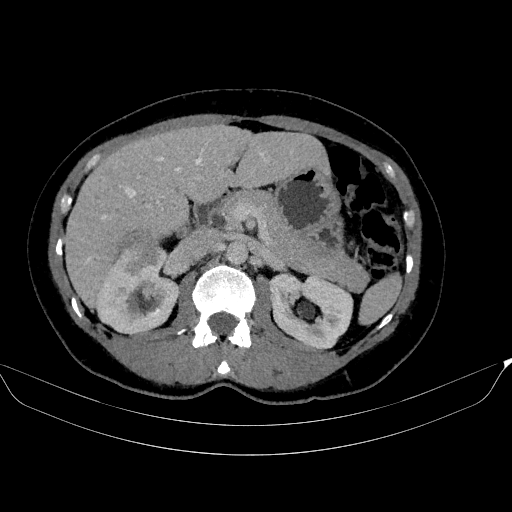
Picture 1: Axial slice of a venous-phase CT, soft-tissue window (W 300, L 70).
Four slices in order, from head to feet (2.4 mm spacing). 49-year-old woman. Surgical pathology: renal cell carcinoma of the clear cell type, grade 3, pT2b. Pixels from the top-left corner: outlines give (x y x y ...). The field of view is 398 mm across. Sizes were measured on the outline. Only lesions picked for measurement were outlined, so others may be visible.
Selected for measurement: The picture shows the edge of the right renal mass, 3.5 × 2.5 cm; outline (136 226 143 226 152 230 159 250 159 258 156 264 143 265 126 251 121 239 126 229).
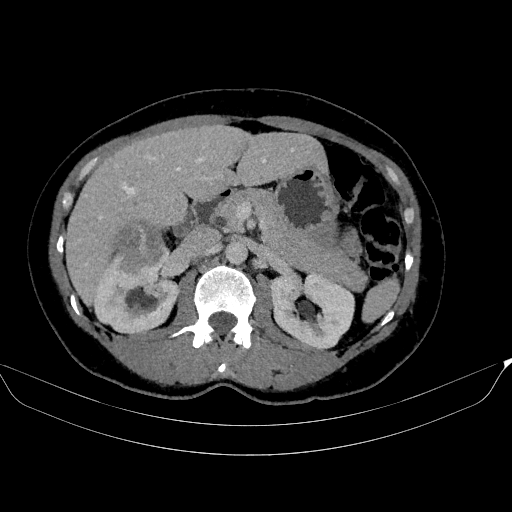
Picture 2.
The outer part of the right renal mass is seen (4.1 cm in long axis); outline (132 220 144 220 156 225 161 232 164 243 164 251 160 259 148 265 137 265 122 260 113 244 114 235 122 224).
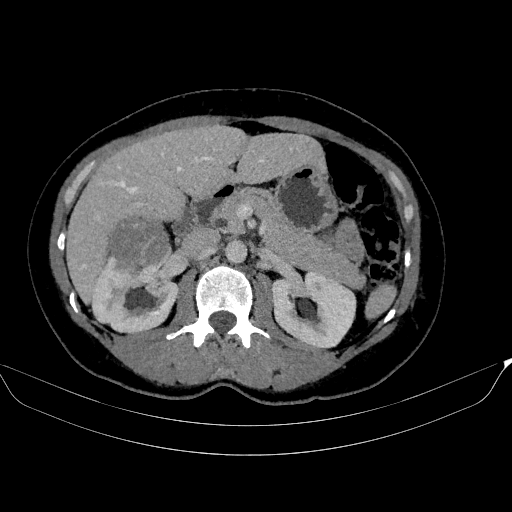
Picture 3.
The picture shows the outer part of the right renal mass, 4.9 cm in long axis; outline (134 214 153 217 163 226 168 236 169 246 166 254 157 263 145 266 126 265 114 261 107 245 113 223).
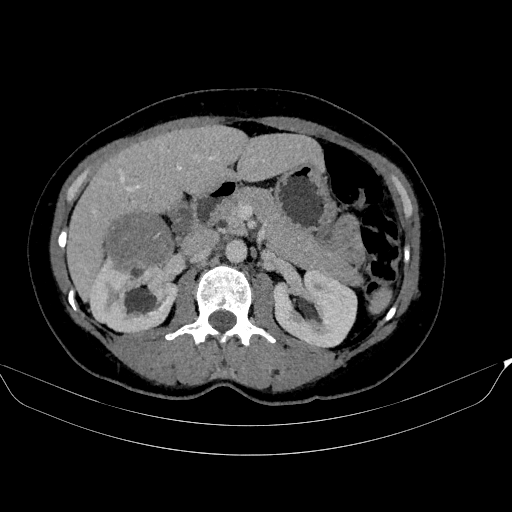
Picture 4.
A right renal mass is seen (5.5 cm in long axis, averaging 55 HU); outline (134 210 150 212 160 217 173 241 167 260 158 266 143 268 113 264 105 247 105 232 110 220 119 213).